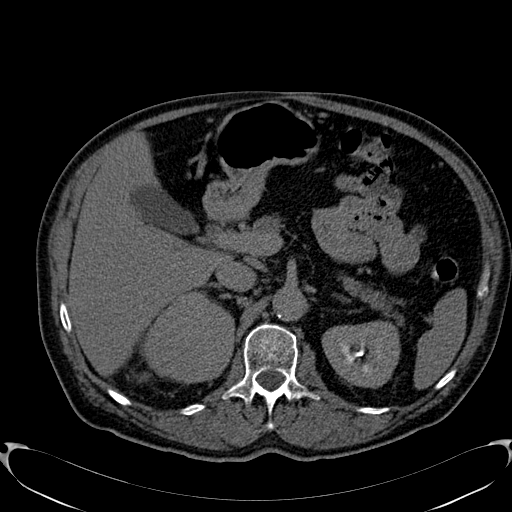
Picture 1: Contrast-enhanced CT (delayed phase), axial slice, soft-tissue window, mean of 3 thin slices.
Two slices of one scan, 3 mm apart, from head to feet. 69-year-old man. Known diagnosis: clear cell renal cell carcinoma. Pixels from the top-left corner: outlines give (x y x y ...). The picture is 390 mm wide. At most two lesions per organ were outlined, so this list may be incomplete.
FINDINGS:
1. The edge of the right renal mass (part 1 of 2) is seen (12 mm in long axis); outline (148 372 152 374 150 379 141 382 138 380 139 374).
2. The edge of the right renal mass (part 2 of 2) is seen (41 mm in long axis); outline (159 325 168 328 175 334 180 346 181 365 172 375 157 375 144 354 143 336 146 329).
3. Mass in the right kidney: 64 × 51 mm; outline (207 300 222 308 231 317 234 330 229 359 220 374 208 380 194 382 181 377 185 356 178 337 168 324 168 317 171 310 184 302).
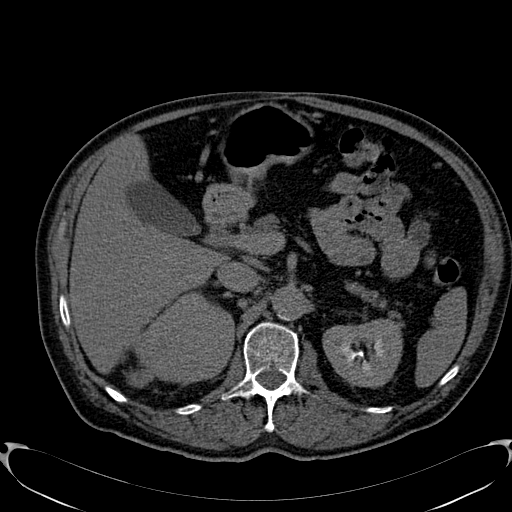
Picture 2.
FINDINGS:
1. The picture shows a right renal mass, 58 mm in long axis; outline (164 320 173 323 179 330 185 347 186 365 183 375 173 380 157 376 145 385 131 386 128 381 129 374 142 368 134 351 138 334 154 321).
2. A mass in the right kidney is seen (62 × 44 mm); outline (208 302 225 310 232 321 231 353 226 365 217 375 203 380 189 380 184 376 190 355 177 315 190 303).